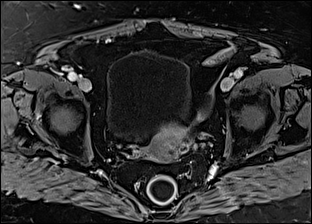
Picture 1: Post-contrast fat-suppressed T1-weighted MRI, axial slice.
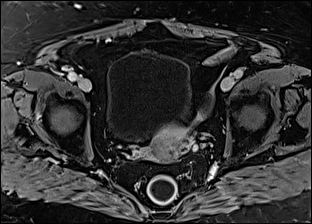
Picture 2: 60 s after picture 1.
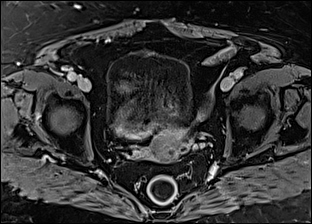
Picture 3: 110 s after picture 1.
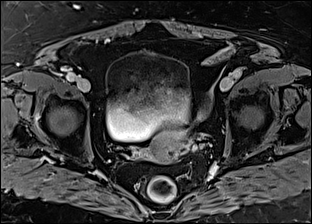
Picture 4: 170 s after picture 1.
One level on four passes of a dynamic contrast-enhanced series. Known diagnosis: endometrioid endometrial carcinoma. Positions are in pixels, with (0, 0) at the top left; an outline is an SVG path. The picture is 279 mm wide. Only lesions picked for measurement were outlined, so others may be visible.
- Uterus: 3.4 × 2.7 cm; outline M167 129L180 132L182 140L180 149L177 156L169 162H159L155 161L151 153V144L153 137L161 131Z